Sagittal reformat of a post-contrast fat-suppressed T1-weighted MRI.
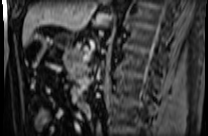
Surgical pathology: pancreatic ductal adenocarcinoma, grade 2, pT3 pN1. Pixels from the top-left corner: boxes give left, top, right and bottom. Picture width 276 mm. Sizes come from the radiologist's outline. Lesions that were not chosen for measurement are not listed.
[{"finding": "mass in the head of the pancreas", "details": "3.0 × 2.5 cm", "box": "<box>64 49 81 67</box>"}]